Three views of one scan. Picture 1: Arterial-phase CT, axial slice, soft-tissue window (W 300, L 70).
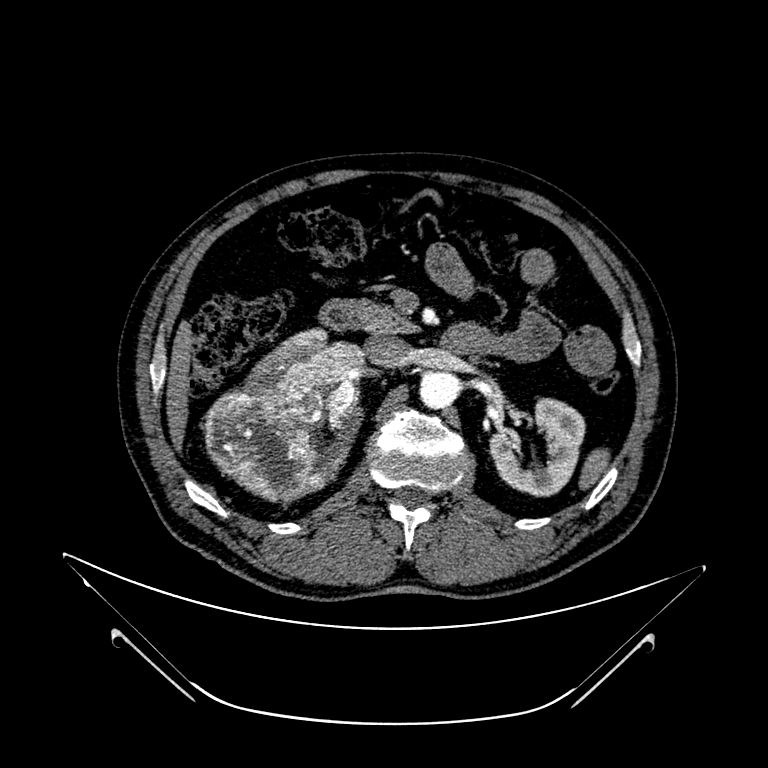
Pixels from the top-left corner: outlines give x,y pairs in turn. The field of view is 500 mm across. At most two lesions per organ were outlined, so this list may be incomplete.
FINDINGS:
1. The picture shows the outlined region in the right kidney, 12.1 × 8.8 cm; outline (310,329,322,329,328,341,356,345,365,356,356,382,361,400,357,433,344,463,325,486,288,501,261,498,220,470,209,453,205,437,209,409,217,397,245,379,275,346,292,335).
2. The picture shows the edge of the mass in the left kidney, 1.2 × 0.7 cm; outline (556,438,558,441,557,449,555,453,549,454,547,452,548,443,551,439).
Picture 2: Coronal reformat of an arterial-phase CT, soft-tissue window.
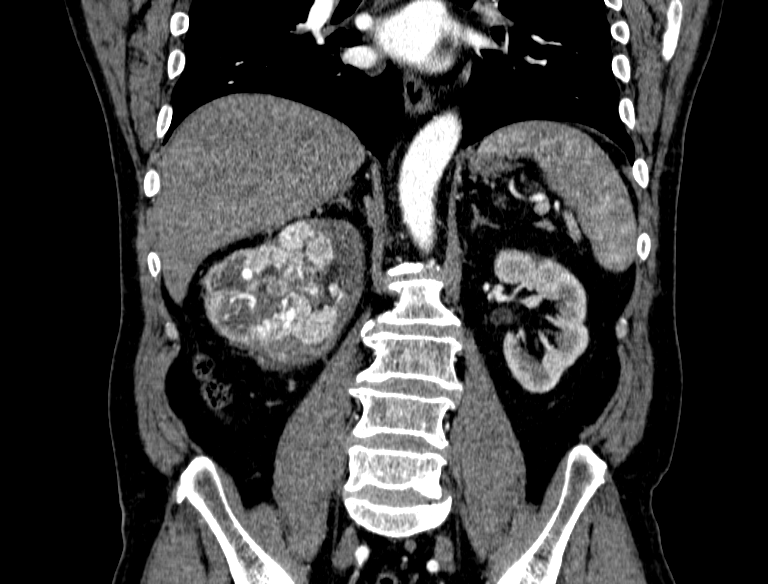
FINDINGS: The outlined region in the right kidney is seen (11.4 cm in long axis); outline (300,218,335,218,348,221,356,226,362,237,364,267,361,293,352,314,325,354,312,362,282,371,263,365,231,346,210,323,204,303,207,293,205,278,213,264,239,249,273,238,284,226).
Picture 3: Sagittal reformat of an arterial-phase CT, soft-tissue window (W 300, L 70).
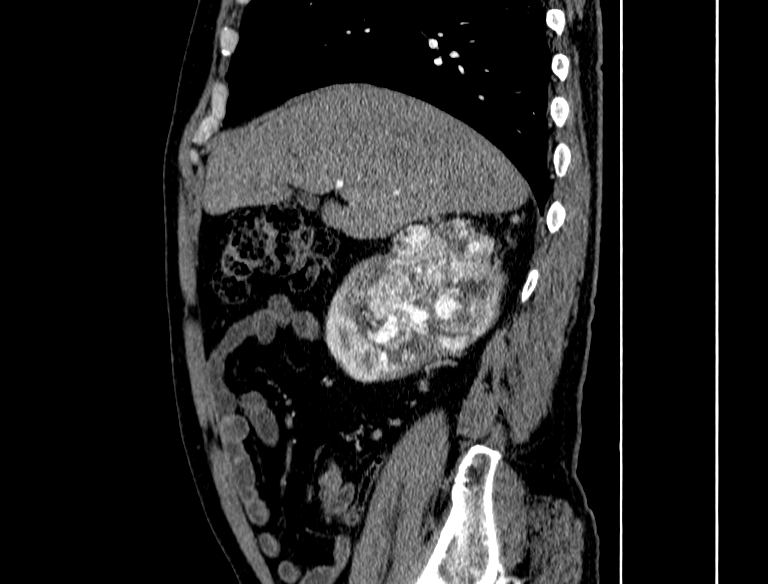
FINDINGS: The outlined region in the right kidney is seen (12.0 × 9.6 cm); outline (456,217,466,218,472,226,492,237,492,260,499,264,504,277,499,293,498,312,494,322,477,342,467,347,462,352,432,360,405,377,379,380,377,370,369,365,367,360,370,349,366,339,366,330,357,321,346,314,335,296,336,290,353,266,372,255,390,251,392,240,400,229,409,224,450,220).
Whole outlined region in the right kidney: 12.1 × 8.8 × 11.0 cm (long axis, short axis, height); volume about 490 mL.